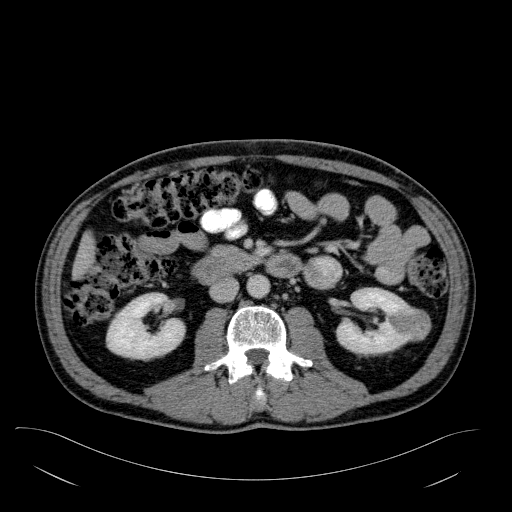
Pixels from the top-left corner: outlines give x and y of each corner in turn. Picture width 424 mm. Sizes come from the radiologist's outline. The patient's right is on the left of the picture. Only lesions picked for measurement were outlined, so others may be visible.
- Tumor in the left kidney: 3.8 × 2.8 cm, mean 75 HU; <outline>418 308 429 316 431 324 424 338 419 340 410 340 394 330 387 320 387 314 398 310</outline>
Tissue diagnosis of the tumor in the left kidney: clear cell renal cell carcinoma.
Axial slice of a CT, soft-tissue window (W 360, L 60).